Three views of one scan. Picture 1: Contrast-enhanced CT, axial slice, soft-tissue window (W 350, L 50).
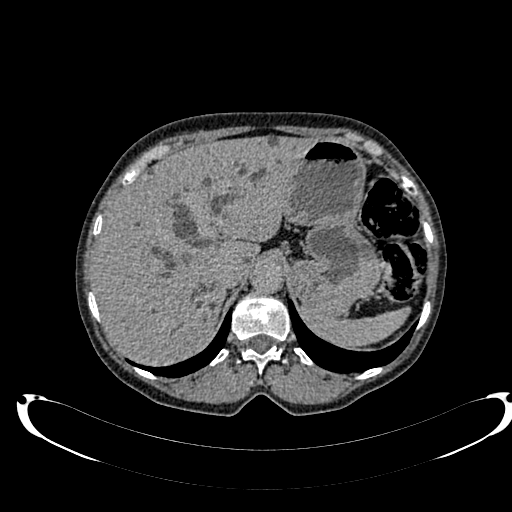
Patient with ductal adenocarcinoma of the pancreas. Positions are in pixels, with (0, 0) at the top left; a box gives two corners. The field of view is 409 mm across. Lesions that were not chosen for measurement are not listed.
The picture shows a hepatic lesion, 12 × 10 mm, mean 0 HU; box x1=266 y1=135 x2=279 y2=147.
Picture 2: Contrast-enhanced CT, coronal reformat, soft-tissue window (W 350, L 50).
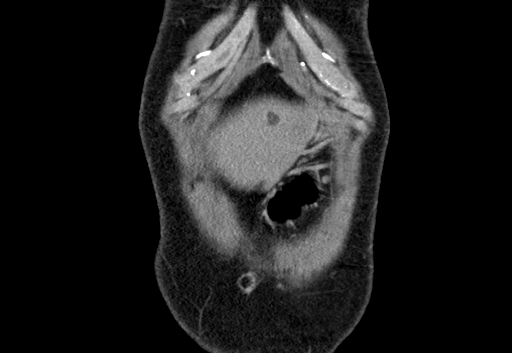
A hepatic lesion is seen (13 × 10 mm, about 5 HU); box x1=266 y1=112 x2=279 y2=125.
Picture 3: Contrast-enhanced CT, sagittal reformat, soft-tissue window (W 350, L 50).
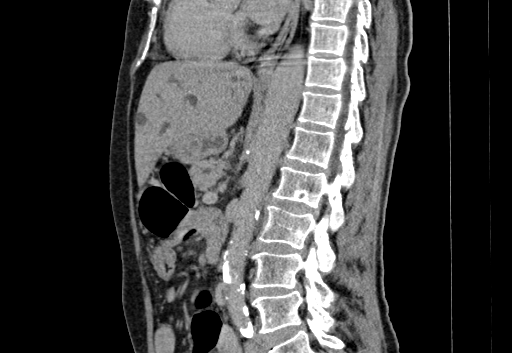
The picture shows a hepatic lesion, 12 × 9 mm, mean 10 HU; box x1=135 y1=112 x2=147 y2=125.
Whole hepatic lesion: 12 × 10 mm across and 11 mm from top to bottom; volume about 0.7 mL.